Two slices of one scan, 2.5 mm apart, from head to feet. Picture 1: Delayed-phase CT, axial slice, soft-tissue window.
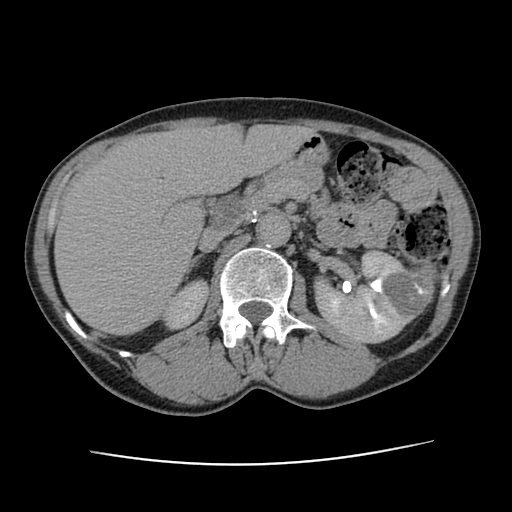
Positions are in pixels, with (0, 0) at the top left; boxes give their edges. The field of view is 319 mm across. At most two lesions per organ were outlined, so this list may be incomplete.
- Mass in the left kidney: 38 mm in long axis; box (left=380, top=262, right=437, bottom=316)
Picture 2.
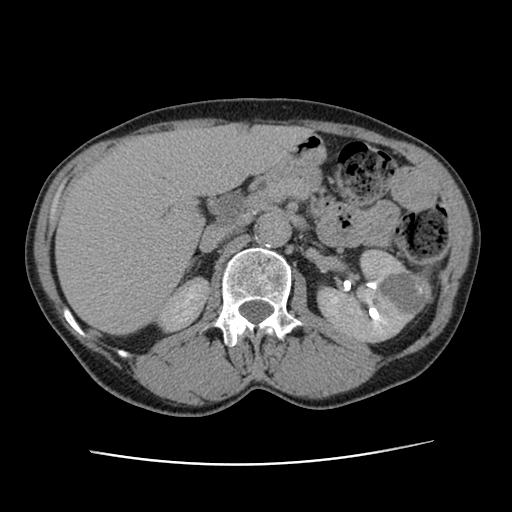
- Mass in the left kidney: 37 × 30 mm; box (left=377, top=265, right=432, bottom=315)
Pathology of the mass in the left kidney: clear cell RCC.